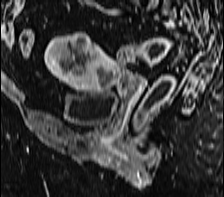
Post-contrast fat-suppressed T1-weighted MRI, sagittal reformat.
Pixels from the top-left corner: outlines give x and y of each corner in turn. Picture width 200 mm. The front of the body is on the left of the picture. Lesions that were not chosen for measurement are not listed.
The tumor-bearing uterus is seen (72 mm in long axis); <outline>86 31 112 60 120 79 104 93 85 95 48 72 44 59 48 43 55 36</outline>.
Pathology of the tumor in the uterus: endometrioid adenocarcinoma of the endometrium.